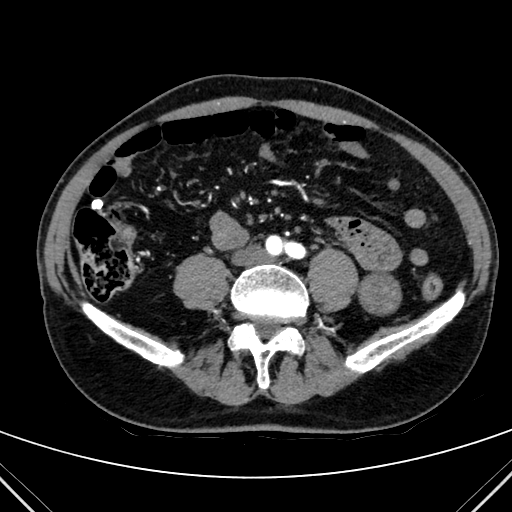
Picture 1: Contrast-enhanced CT (arterial phase), axial slice, soft-tissue window (W 350, L 50).
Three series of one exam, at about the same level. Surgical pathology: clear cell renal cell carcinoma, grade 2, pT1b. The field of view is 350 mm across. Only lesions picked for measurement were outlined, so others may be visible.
Mass in the left kidney: 3.1 cm in long axis, averaging 40 HU.
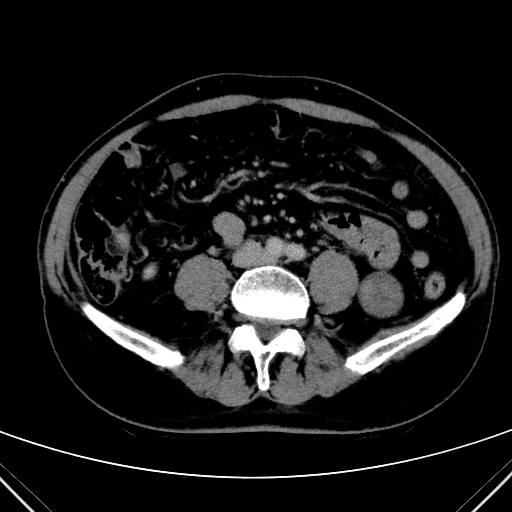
Picture 2: Axial slice of a contrast-enhanced CT, soft-tissue window (W 300, L 70), mean of 3 thin slices.
A mass in the left kidney is seen (3.2 cm in long axis, mean 45 HU).
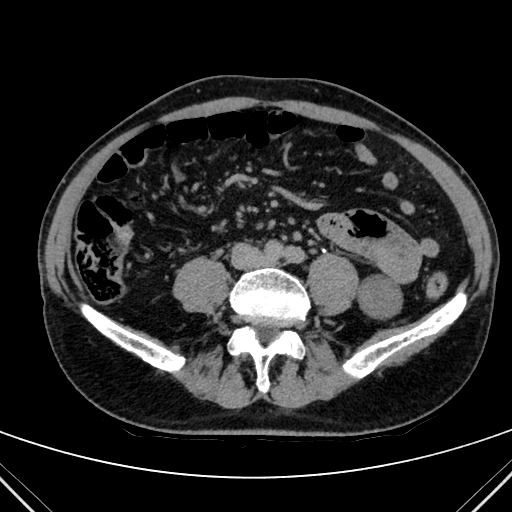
Picture 3: Contrast-enhanced CT (delayed phase), axial slice, soft-tissue window (W 350, L 50).
Mass in the left kidney: 3.3 × 3.0 cm, about 40 HU.
Mean attenuation of the mass in the left kidney: 40 HU on picture 1 (arterial phase), 45 HU on picture 2 and 40 HU on picture 3 (delayed phase).